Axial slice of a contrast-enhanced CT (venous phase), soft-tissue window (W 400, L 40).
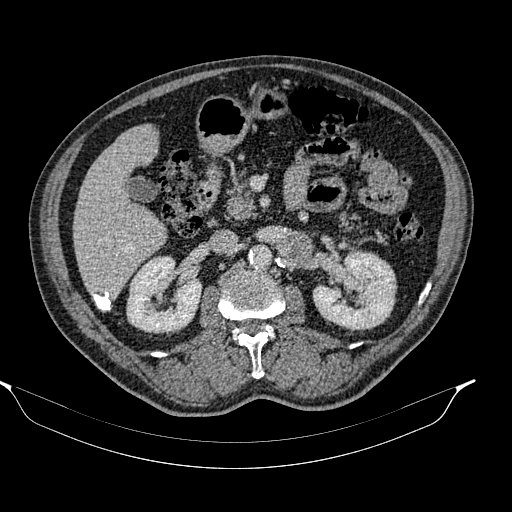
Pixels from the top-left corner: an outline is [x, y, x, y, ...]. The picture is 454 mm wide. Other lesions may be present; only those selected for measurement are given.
- Retroperitoneal lymph node: 26 mm in short axis, averaging 60 HU; outline [298, 232, 304, 233, 310, 238, 312, 243, 312, 249, 310, 255, 305, 259, 301, 260, 292, 260, 284, 257, 279, 253, 277, 246, 279, 240, 283, 236, 289, 233]